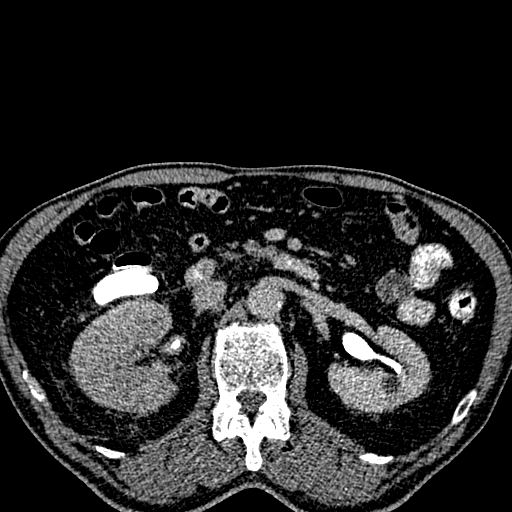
Picture 1: Axial slice of a delayed-phase CT, soft-tissue window (W 300, L 70).
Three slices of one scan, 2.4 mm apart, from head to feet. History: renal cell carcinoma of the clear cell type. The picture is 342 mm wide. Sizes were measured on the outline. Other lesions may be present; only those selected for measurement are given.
- Region outlined for the tumor in the right kidney: 78 mm in long axis, about 75 HU
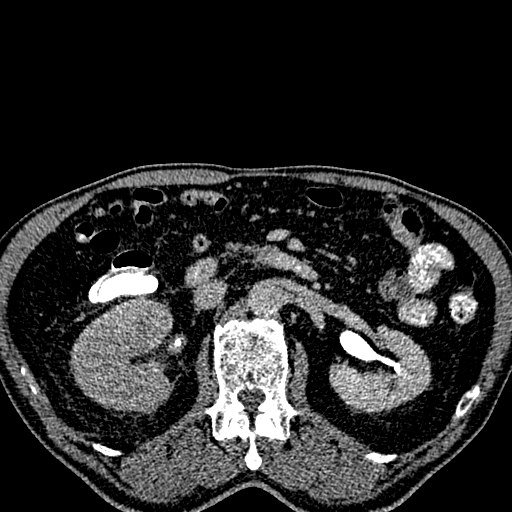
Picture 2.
- Region outlined for the tumor in the right kidney: 78 × 71 mm, about 75 HU
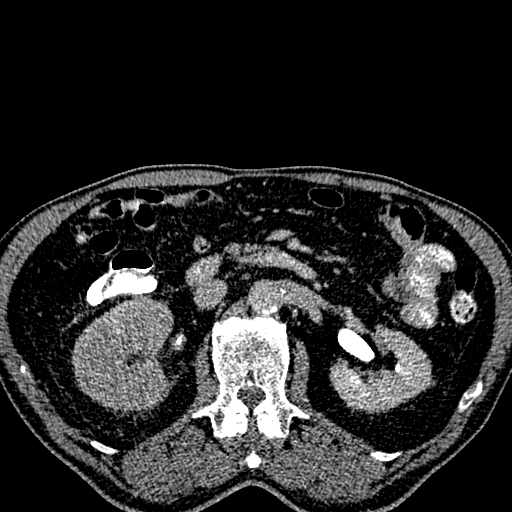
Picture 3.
- Region outlined for the tumor in the right kidney: 80 × 71 mm, mean 75 HU